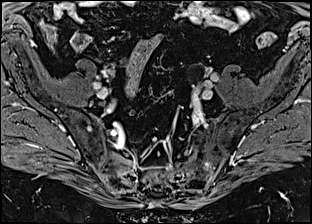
Picture 1: Axial slice of a post-contrast fat-suppressed T1-weighted MRI.
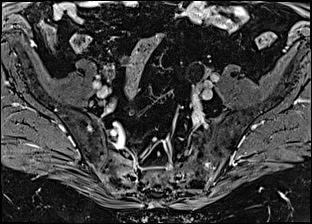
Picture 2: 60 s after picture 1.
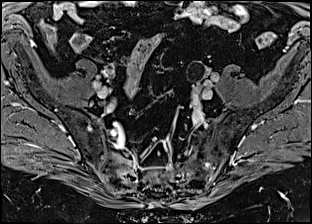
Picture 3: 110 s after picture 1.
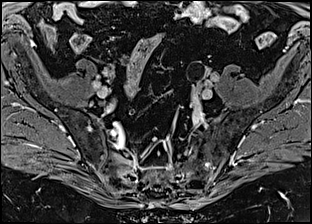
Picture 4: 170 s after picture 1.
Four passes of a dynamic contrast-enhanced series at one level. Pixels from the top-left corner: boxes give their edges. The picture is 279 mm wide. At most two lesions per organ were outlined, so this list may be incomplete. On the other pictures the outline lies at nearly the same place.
[{"finding": "region outlined as a left pelvic lymph node", "box": "(left=186, top=61, right=205, bottom=81)"}]